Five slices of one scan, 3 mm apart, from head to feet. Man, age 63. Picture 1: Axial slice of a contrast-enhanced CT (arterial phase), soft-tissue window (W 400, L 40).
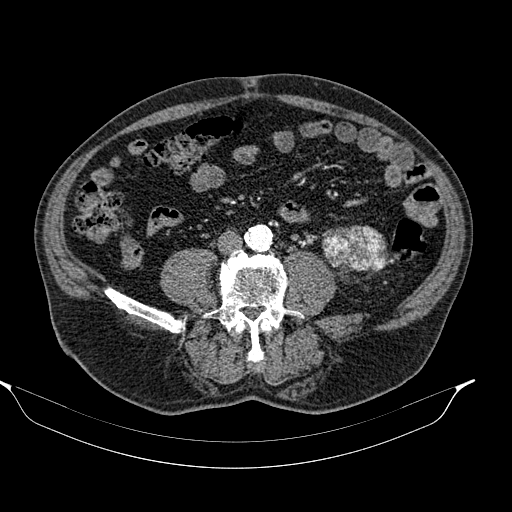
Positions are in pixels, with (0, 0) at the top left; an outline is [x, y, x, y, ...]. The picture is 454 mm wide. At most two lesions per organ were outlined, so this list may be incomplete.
A left renal mass is seen (6.1 × 4.1 cm, about 80 HU); outline [358, 224, 370, 227, 386, 241, 386, 262, 376, 271, 334, 266, 327, 262, 322, 252, 324, 234, 333, 227].
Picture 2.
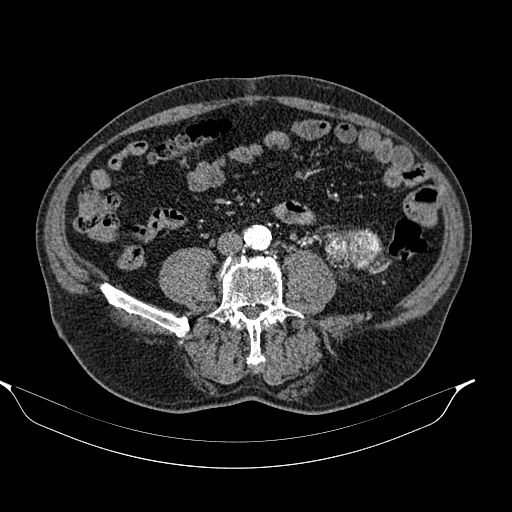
A left renal mass is seen (5.6 × 3.8 cm, averaging 60 HU); outline [348, 227, 361, 227, 380, 238, 385, 253, 384, 262, 375, 269, 353, 265, 337, 267, 328, 260, 324, 243, 334, 231].
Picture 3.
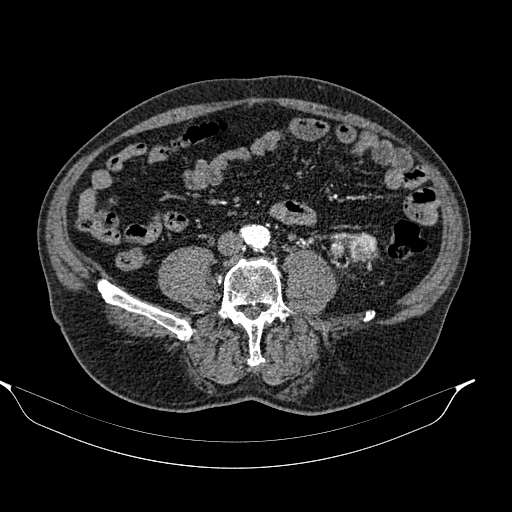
The picture shows the outer part of the left renal mass, 4.8 × 2.7 cm; outline [356, 231, 370, 234, 379, 243, 379, 258, 372, 263, 361, 263, 353, 258, 347, 248, 343, 250, 338, 256, 333, 256, 329, 248, 330, 238, 339, 232].
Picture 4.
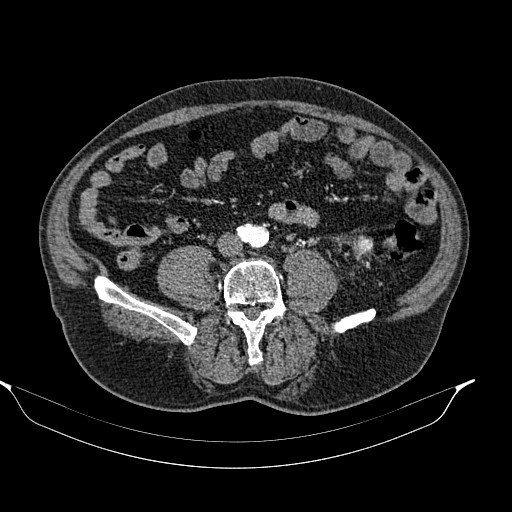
The picture shows the outer part of the left renal mass (part 1 of 2), 1.5 × 0.9 cm; outline [337, 236, 341, 239, 340, 250, 336, 252, 332, 247, 332, 240]. The outer part of the left renal mass (part 2 of 2) is seen (2.6 × 2.2 cm); outline [355, 235, 363, 235, 371, 238, 376, 245, 375, 255, 370, 258, 357, 258, 350, 248, 351, 237].
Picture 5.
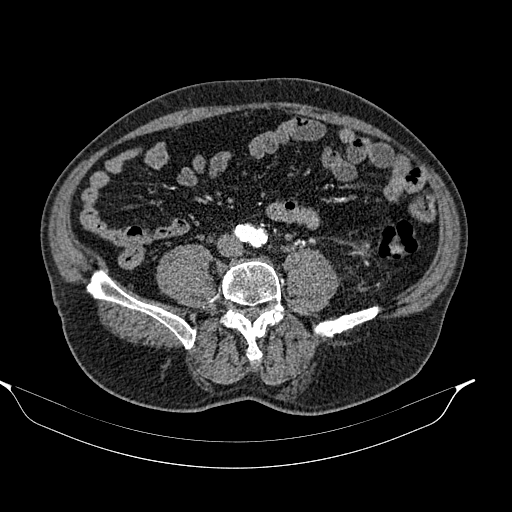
The edge of the left renal mass is seen (1.7 × 1.4 cm); outline [360, 239, 367, 239, 370, 241, 372, 245, 372, 250, 371, 252, 367, 254, 360, 254, 358, 253, 354, 247, 355, 243].
Pathology of the left renal mass: renal cell carcinoma of the clear cell type.